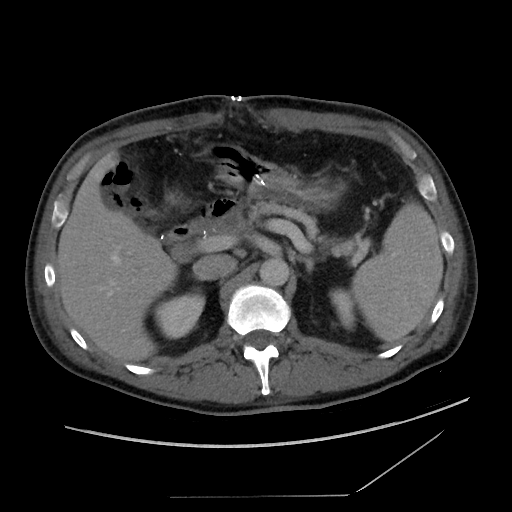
Contrast-enhanced CT, axial slice, soft-tissue window (W 450, L 110).
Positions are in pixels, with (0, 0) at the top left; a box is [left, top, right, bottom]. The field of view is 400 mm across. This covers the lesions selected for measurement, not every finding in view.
[{"finding": "perihepatic lymph node", "details": "2.0 × 1.8 cm, averaging 60 HU", "box": "[171, 242, 195, 264]"}]